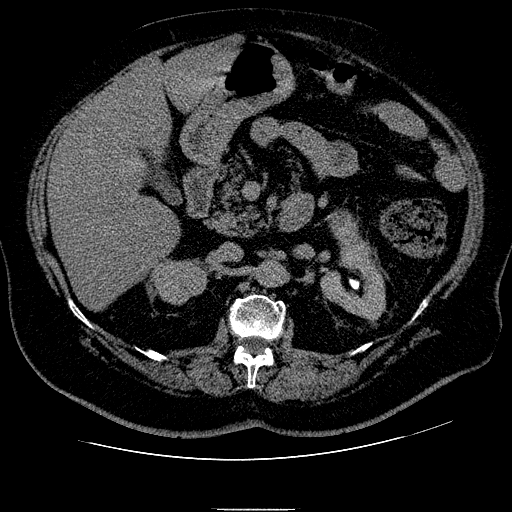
Picture 1: Delayed-phase CT, axial slice, soft-tissue window (W 300, L 70).
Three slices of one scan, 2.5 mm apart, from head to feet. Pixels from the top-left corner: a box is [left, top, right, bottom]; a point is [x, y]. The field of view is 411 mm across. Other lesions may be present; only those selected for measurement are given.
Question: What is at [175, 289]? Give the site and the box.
Answer: Right renal mass, 4.5 × 3.6 cm, mean 60 HU; box [152, 259, 207, 304].
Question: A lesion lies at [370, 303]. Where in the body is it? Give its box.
Answer: Edge of the mass in the left kidney, 4.0 × 1.8 cm; box [363, 268, 385, 316].
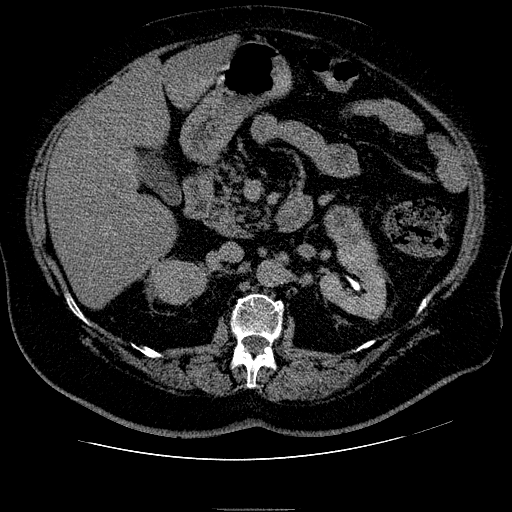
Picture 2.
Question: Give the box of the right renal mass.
Answer: Box [150, 259, 207, 304], 4.7 cm in long axis, mean 60 HU.
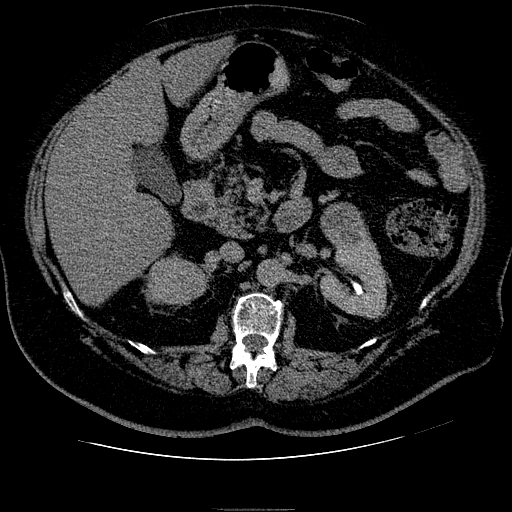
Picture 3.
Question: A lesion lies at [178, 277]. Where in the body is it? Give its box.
Answer: Right renal mass, 5.0 × 3.9 cm, mean 60 HU; box [146, 257, 207, 304].
Tissue diagnosis of the right renal mass: renal cell carcinoma of the clear cell type.